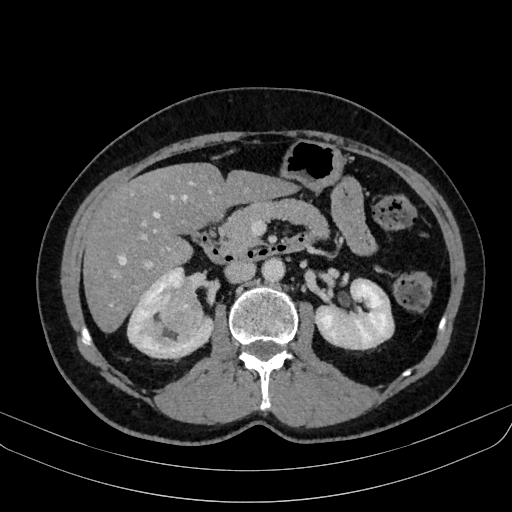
Picture 1: Axial slice of a venous-phase CT, soft-tissue window (W 350, L 50).
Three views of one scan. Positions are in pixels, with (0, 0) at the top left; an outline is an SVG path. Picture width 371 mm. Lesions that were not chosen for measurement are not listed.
Mass in the right kidney: 31 × 28 mm; outline M177 295H187L195 298L201 307V318L198 325L194 331L188 333H180L171 329L160 316L161 307L170 298Z.
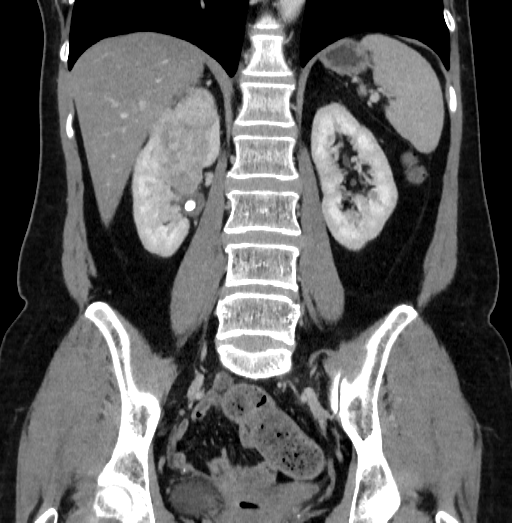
Picture 2: Coronal reformat of a venous-phase CT, soft-tissue window (W 350, L 50).
A mass in the right kidney is seen (54 × 28 mm); outline M174 122L178 123L198 151L201 179L196 189L190 193H179L161 169L168 142V131Z. A tumor in the right kidney is seen (35 mm in long axis); outline M191 88H204L215 101L217 118L209 125L191 126L170 118L182 96Z.
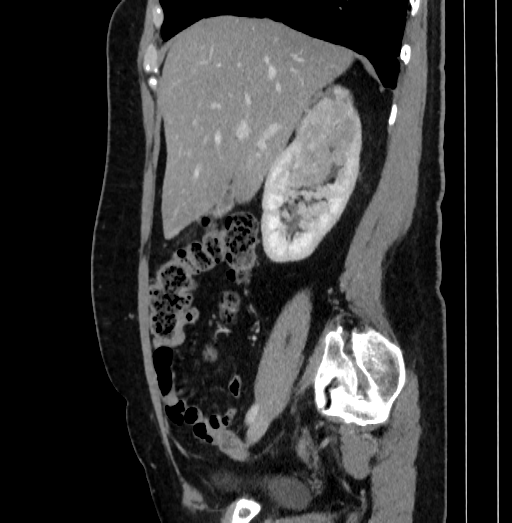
Picture 3: Venous-phase CT, sagittal reformat, soft-tissue window.
A mass in the right kidney is seen (46 mm in long axis); outline M311 122L331 127L333 141L327 157L331 161V166L325 179L317 184L309 183L298 169L302 160L306 132Z. The picture shows a tumor in the right kidney, 36 mm in long axis; outline M331 86H342L350 93L353 105V117L351 120L342 123H323L308 118L321 93Z.
In three dimensions the mass in the right kidney is 32 × 28 × 52 mm (long axis, short axis, height), with a volume near 20 mL.
Pathology of the tumor in the right kidney: renal cell carcinoma of the clear cell type.